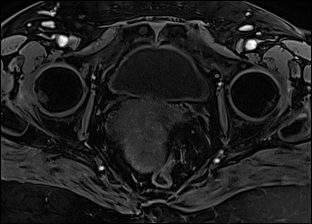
Picture 1: Axial slice of a post-contrast fat-suppressed T1-weighted MRI.
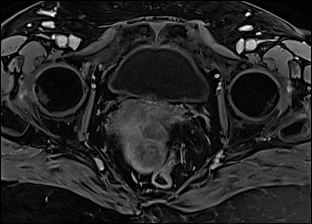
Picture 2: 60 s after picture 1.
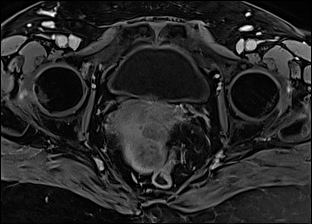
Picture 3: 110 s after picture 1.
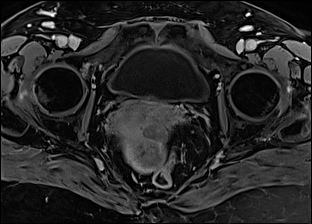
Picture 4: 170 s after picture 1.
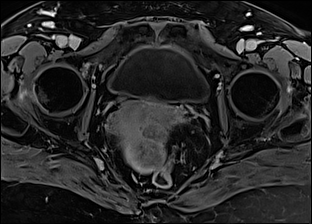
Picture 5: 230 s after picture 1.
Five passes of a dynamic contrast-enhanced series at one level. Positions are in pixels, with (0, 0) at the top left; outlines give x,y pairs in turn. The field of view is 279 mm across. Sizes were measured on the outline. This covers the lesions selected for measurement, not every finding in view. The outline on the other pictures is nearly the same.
- Uterus with the tumor inside it: 6.8 cm in long axis; outline (133,99,178,108,181,115,180,121,171,131,164,146,166,156,163,166,148,173,140,173,126,165,121,152,120,139,111,135,106,126,109,114,122,102)
Compared with picture 1, the uterus with the tumor inside it has a signal of 1.6× on picture 2, 1.8× on picture 3, 1.8× on picture 4 and 1.8× on picture 5.
Tissue diagnosis of the tumor in the uterus: endometrial carcinoma, endometrioid type.